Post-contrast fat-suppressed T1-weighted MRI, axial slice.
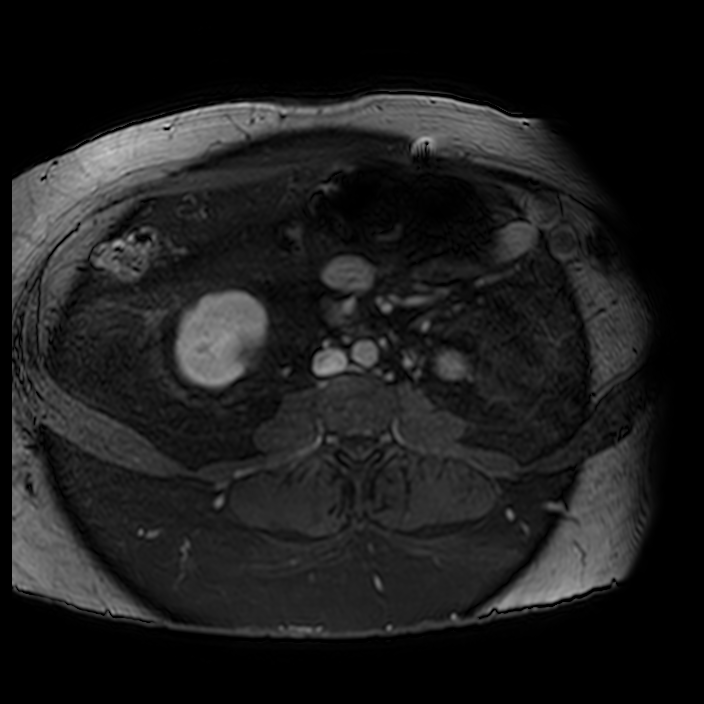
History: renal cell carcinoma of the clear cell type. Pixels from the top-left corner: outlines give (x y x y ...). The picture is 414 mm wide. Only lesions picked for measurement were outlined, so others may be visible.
FINDINGS: The edge of the tumor in the left kidney is seen (20 × 19 mm); outline (447 348 454 348 459 350 463 354 465 361 464 372 460 377 454 379 446 379 441 377 437 373 434 365 434 359 437 352).